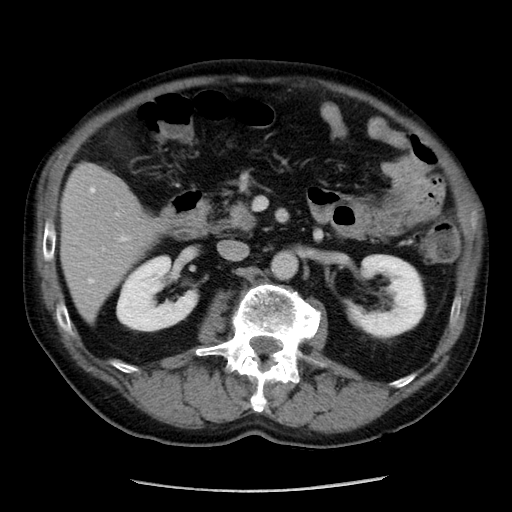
Axial slice of a contrast-enhanced CT (venous phase), soft-tissue window (W 360, L 60).
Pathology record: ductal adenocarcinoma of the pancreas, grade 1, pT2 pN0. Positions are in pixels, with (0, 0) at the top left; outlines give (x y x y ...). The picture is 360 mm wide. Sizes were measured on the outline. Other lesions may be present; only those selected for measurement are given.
The picture shows a mass in the pancreas, 22 × 18 mm, about 60 HU; outline (238 201 241 201 250 209 256 220 253 229 250 230 234 228 230 225 230 208).